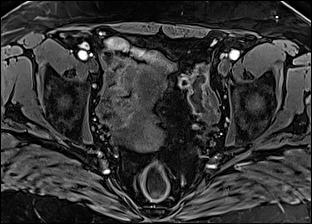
Picture 1: Post-contrast fat-suppressed T1-weighted MRI, axial slice.
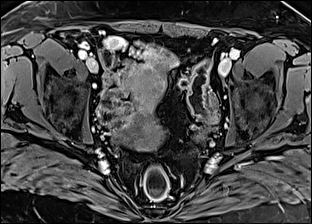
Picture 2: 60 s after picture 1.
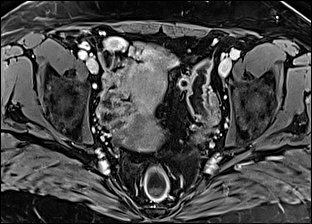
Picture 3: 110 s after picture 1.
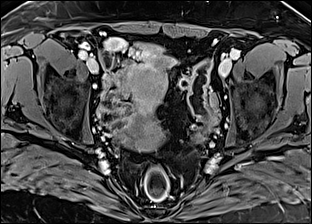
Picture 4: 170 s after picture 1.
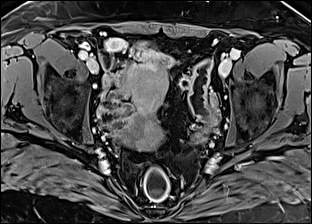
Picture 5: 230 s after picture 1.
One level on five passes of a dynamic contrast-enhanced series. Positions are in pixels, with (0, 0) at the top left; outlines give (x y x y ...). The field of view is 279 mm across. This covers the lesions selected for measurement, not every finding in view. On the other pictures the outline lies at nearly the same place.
The picture shows the uterus (wall and tumor together), 7.9 × 3.7 cm; outline (138 64 156 65 167 73 166 92 155 118 162 128 163 139 159 147 150 150 131 149 123 138 123 130 135 111 127 76 129 69).
Compared with picture 1, the uterus (wall and tumor together) has a signal of 1.6× on picture 2, 1.7× on picture 3, 1.8× on picture 4 and 1.8× on picture 5.
The tumor in the uterus proved to be endometrial carcinoma, endometrioid type.